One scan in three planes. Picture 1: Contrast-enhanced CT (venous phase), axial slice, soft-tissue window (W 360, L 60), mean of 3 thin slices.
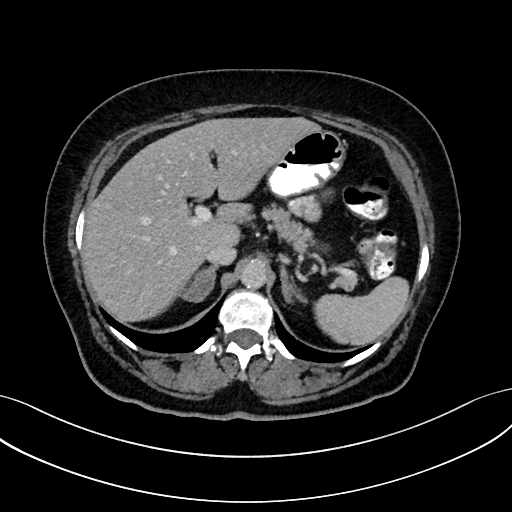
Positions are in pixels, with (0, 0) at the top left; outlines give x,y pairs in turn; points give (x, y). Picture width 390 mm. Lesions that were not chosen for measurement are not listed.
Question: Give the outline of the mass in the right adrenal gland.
Answer: Outline (201,269,207,269,215,274,214,284,211,290,201,301,193,302,186,301,182,298,182,293,192,282,198,271), 31 mm in long axis, mean 45 HU.
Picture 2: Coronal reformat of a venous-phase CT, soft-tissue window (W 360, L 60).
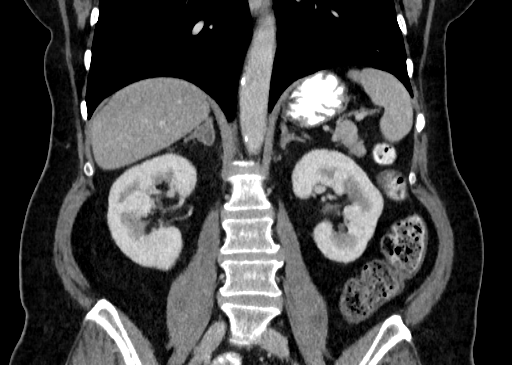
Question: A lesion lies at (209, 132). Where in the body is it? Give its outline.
Answer: Mass in the right adrenal gland, 20 × 16 mm, mean 45 HU; outline (206,122,210,122,213,125,215,135,212,142,204,142,199,141,197,138,193,137,190,134,192,130,197,128).
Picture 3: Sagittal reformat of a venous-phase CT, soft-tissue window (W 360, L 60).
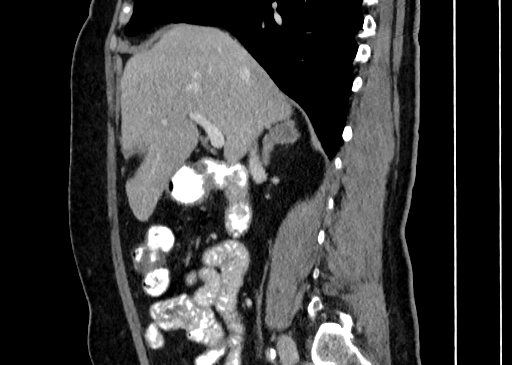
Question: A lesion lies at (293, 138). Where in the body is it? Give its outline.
Answer: Mass in the right adrenal gland, 30 × 17 mm, averaging 45 HU; outline (284,122,295,122,293,128,297,130,299,136,296,141,271,143,262,142,263,138,268,133,268,130,274,126,281,125).
Whole mass in the right adrenal gland: 32 × 18 mm across and 17 mm from top to bottom; volume about 4.3 mL.